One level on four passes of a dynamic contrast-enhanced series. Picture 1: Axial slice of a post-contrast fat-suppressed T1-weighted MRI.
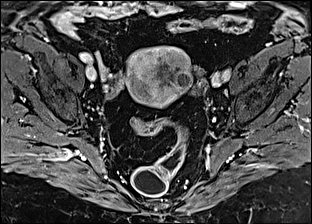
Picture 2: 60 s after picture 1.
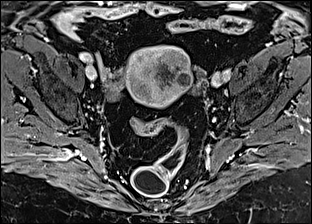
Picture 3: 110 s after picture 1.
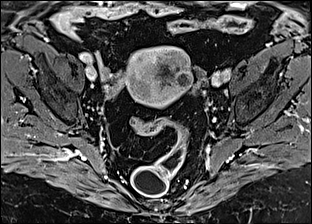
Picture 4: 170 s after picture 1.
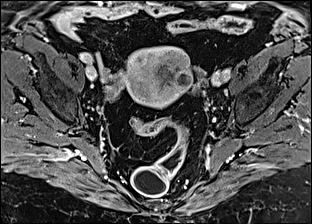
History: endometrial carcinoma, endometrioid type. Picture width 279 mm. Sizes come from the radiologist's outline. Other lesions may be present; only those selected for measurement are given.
- Uterus with the tumor inside it: 6.4 cm in long axis